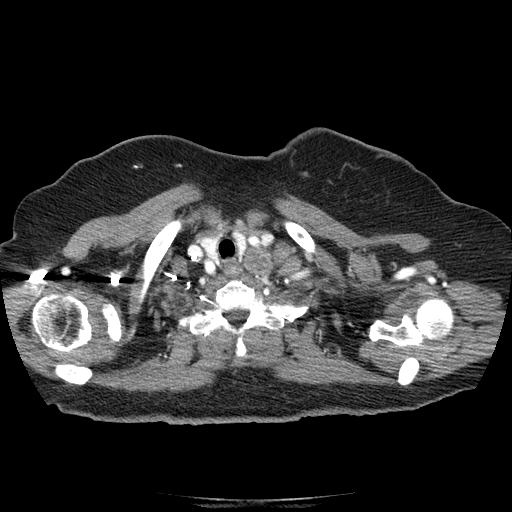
Axial slice of a CT, soft-tissue window (W 400, L 40).
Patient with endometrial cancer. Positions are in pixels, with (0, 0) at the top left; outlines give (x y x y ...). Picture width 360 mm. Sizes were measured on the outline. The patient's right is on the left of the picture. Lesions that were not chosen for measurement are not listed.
Measured lesions: A left cervical lymph node (no. 1) is seen (19 mm in short axis, about 65 HU); outline (255 248 261 248 270 255 272 268 269 271 260 274 251 273 245 267 244 264 245 255 250 250). A left cervical lymph node (no. 2) is seen (19 × 14 mm, mean 60 HU); outline (277 242 284 242 296 250 280 265 275 265 272 257 272 248).